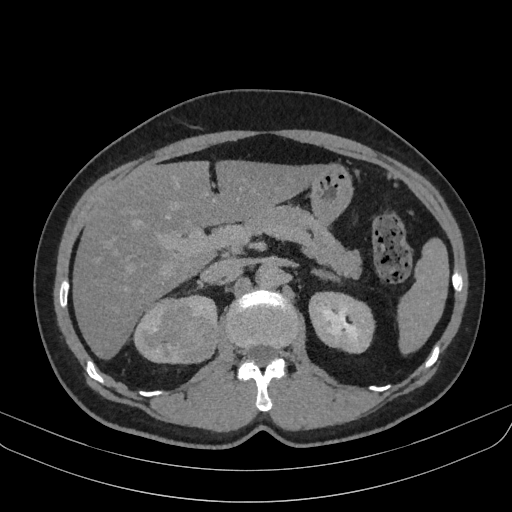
Picture 1: Axial slice of a delayed-phase CT, soft-tissue window (W 400, L 50).
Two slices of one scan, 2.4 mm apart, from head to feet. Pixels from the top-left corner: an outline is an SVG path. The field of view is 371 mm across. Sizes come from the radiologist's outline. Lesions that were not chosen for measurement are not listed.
Outer part of the right renal mass (no. 1): 28 × 13 mm; outline M176 304H185L192 307V313L179 319L168 331H163L160 329V315L166 307Z. Right renal mass (no. 2): 38 mm in long axis, averaging 65 HU; outline M197 314L209 316L215 320L217 329L216 344L212 355L196 362L180 359L168 340L169 331L178 321L188 316Z.
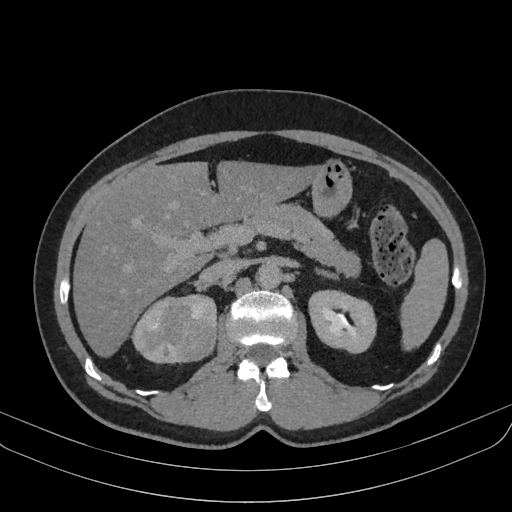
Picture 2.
A right renal mass (no. 1) is seen (28 × 17 mm, mean 60 HU); outline M179 302L190 305L192 313L189 318L181 322L170 333L166 334L162 333L160 327V318L163 309L166 305L171 303Z. The picture shows a right renal mass (no. 2), 35 × 30 mm, mean 65 HU; outline M193 318L212 320L216 328V336L211 352L195 360L181 358L171 341L173 332L182 323Z.
Tissue diagnosis of the right renal mass (no. 2): clear cell renal cell carcinoma.